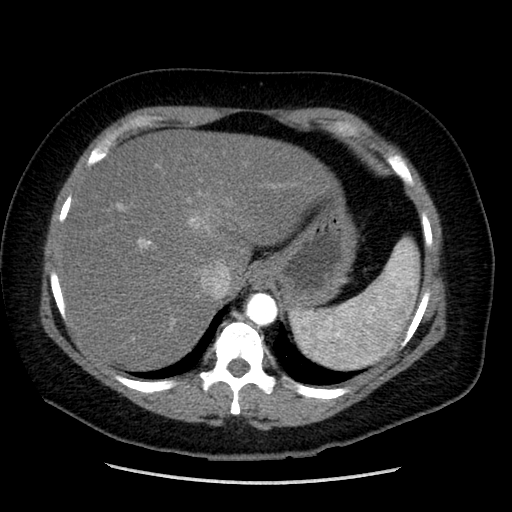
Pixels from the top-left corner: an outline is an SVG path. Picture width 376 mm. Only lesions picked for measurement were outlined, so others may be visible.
Selected for measurement:
- Hepatic mass: 2.0 × 1.4 cm; outline M194 212H202L205 213L209 217L210 220V230L207 232L195 229L191 227L186 222L187 216L189 213Z
Axial slice of a contrast-enhanced CT, soft-tissue window.